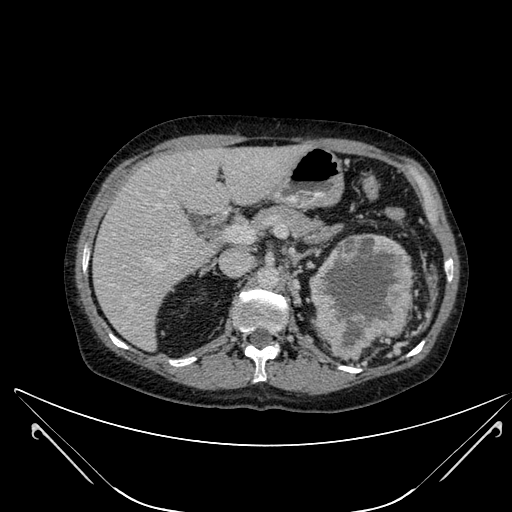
Axial slice of a contrast-enhanced CT (venous phase), soft-tissue window (W 350, L 50).
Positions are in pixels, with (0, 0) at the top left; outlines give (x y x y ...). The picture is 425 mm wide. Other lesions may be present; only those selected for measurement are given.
- Tumor in the left kidney: 107 mm in long axis, mean 55 HU; outline (357 235 384 236 399 244 410 260 410 304 405 322 397 335 375 337 357 358 336 355 317 331 310 278 343 240)
Tissue diagnosis of the tumor in the left kidney: clear cell RCC.